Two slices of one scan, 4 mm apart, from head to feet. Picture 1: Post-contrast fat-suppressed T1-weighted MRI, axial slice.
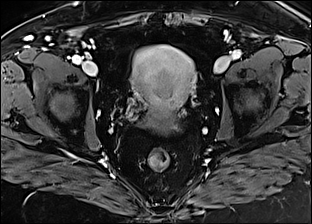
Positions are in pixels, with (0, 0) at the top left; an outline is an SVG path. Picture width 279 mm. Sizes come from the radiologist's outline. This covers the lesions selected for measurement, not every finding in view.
Uterus (wall and tumor together): 74 mm in long axis; outline M169 45L191 58L196 72L185 100L178 107L172 122L166 126H158L151 121L150 108L132 81L134 55L143 47Z.
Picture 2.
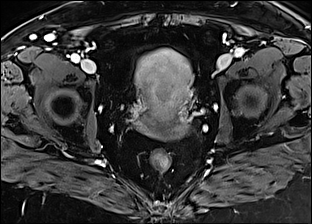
Uterus (wall and tumor together): 72 × 51 mm; outline M166 48L185 58L191 67L192 75L173 123L167 127L160 128L150 121L147 100L136 83V71L139 60L145 54Z.
Tissue diagnosis of the tumor in the uterus: endometrioid adenocarcinoma of the endometrium.